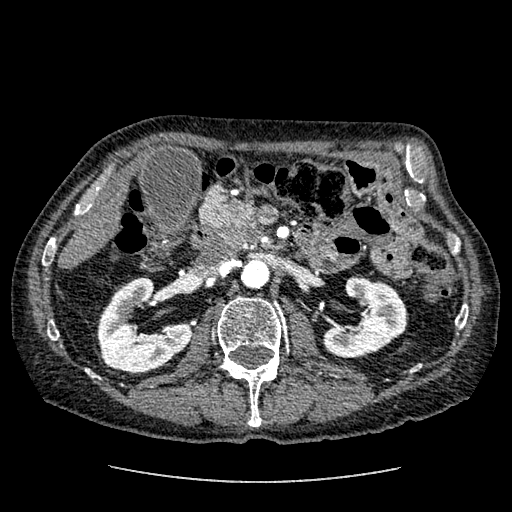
Picture 1: Axial slice of an arterial-phase CT, soft-tissue window.
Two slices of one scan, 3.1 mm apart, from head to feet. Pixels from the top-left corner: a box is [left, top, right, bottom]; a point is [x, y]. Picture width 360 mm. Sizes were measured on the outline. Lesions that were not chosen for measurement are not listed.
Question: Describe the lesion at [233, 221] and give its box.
Answer: Mass in the head of the pancreas, 34 mm in long axis; box [210, 201, 256, 247].
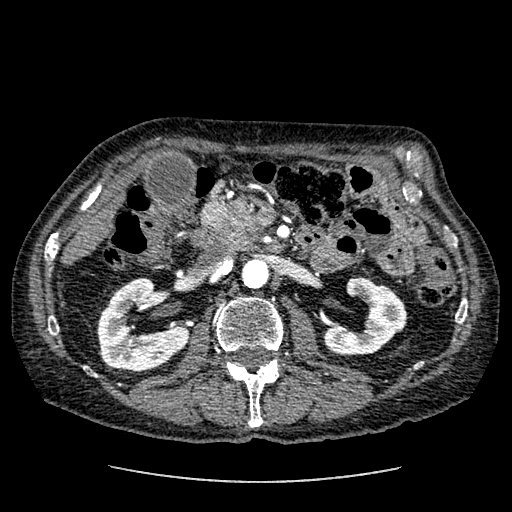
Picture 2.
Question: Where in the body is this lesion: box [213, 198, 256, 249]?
Answer: Mass in the head of the pancreas, 38 × 31 mm.
The mass in the head of the pancreas proved to be ductal adenocarcinoma of the pancreas.